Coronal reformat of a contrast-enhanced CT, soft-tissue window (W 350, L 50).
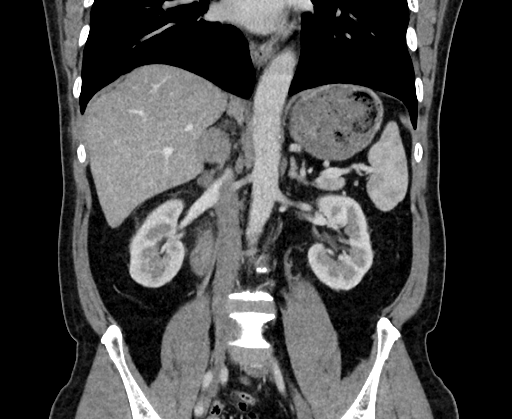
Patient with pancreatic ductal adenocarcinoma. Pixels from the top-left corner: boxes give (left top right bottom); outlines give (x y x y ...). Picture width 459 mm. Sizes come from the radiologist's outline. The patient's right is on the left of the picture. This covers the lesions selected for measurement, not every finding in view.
| Finding | Details | Position |
|---|---|---|
| Mass in the right adrenal gland | 3.4 × 3.1 cm, mean 60 HU | outline (215 129 225 134 225 137 229 145 226 160 211 162 196 157 194 146 205 130) |
| Edge of the left adrenal mass | 0.9 cm in long axis | box (288 169 298 176) |